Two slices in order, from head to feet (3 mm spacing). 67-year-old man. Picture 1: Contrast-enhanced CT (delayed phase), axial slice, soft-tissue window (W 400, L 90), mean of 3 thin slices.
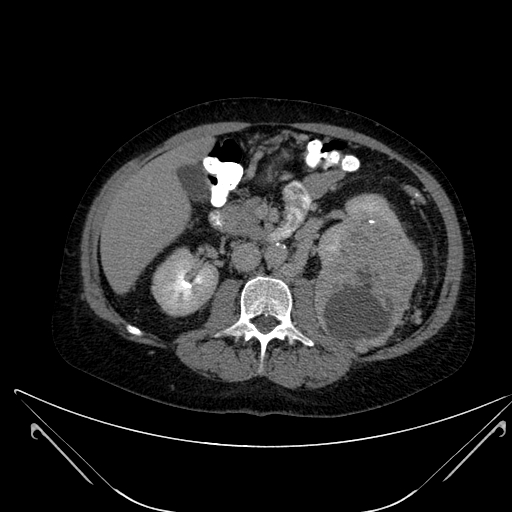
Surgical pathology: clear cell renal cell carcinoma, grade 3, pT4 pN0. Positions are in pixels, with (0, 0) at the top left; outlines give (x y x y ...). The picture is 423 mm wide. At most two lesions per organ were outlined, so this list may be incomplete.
FINDINGS: The picture shows a tumor in the left kidney, 110 mm in long axis, averaging 60 HU; outline (386 218 401 226 421 257 422 268 396 326 385 342 377 345 356 345 338 341 325 333 316 316 314 294 324 261 349 229 369 219).
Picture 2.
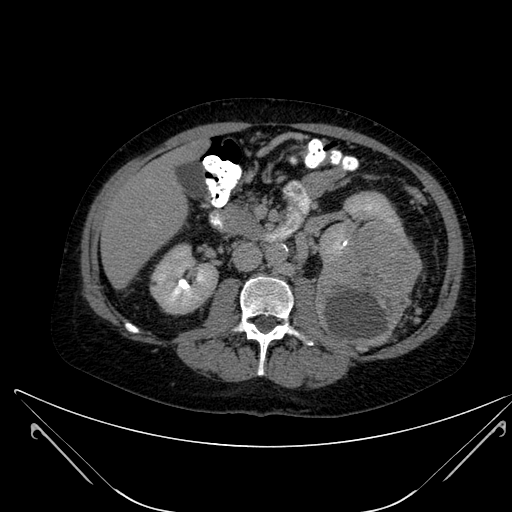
FINDINGS: The picture shows a tumor in the left kidney, 107 × 76 mm, averaging 60 HU; outline (384 220 391 222 403 233 417 252 421 268 406 305 388 339 373 346 348 343 330 336 320 323 315 306 316 285 325 263 347 235 367 222).